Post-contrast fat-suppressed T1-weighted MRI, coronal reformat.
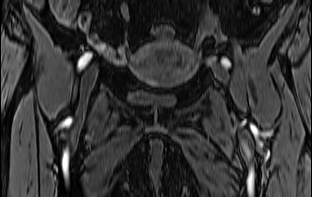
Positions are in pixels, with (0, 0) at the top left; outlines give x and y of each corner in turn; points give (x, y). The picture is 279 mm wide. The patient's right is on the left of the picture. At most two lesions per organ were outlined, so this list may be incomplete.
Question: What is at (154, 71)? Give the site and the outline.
Answer: Uterus (wall and tumor together), 65 mm in long axis; <outline>155 36 174 36 200 59 191 78 170 89 142 82 128 64 140 47 156 39</outline>.
The tumor in the uterus proved to be endometrioid endometrial carcinoma.